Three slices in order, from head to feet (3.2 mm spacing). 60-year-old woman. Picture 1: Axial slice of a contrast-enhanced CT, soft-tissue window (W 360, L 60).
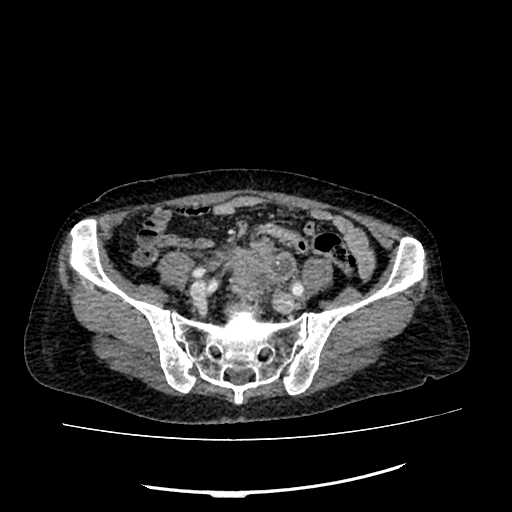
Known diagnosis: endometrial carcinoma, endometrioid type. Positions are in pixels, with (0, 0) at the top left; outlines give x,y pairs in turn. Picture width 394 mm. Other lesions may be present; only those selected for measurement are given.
Pelvic mass: 54 mm in long axis, averaging 65 HU; outline (260,237,272,239,275,251,286,251,292,254,295,261,293,273,286,282,268,288,259,299,243,299,230,286,234,260,238,252,248,247,251,242).
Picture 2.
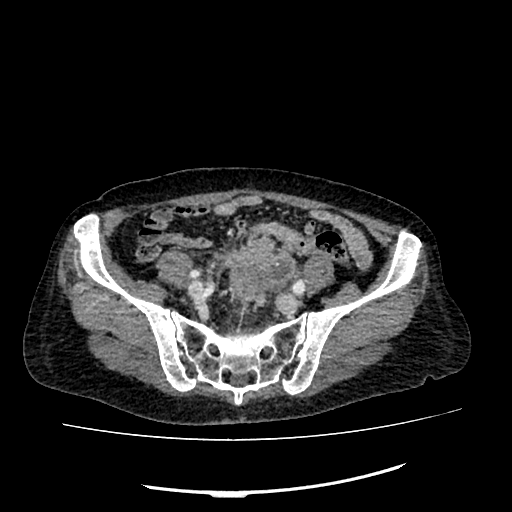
The picture shows a pelvic mass, 55 × 43 mm, mean 65 HU; outline (261,237,269,237,293,256,295,267,287,286,280,290,268,292,256,300,242,301,231,292,230,280,233,270,227,263,227,257,230,253,249,246).
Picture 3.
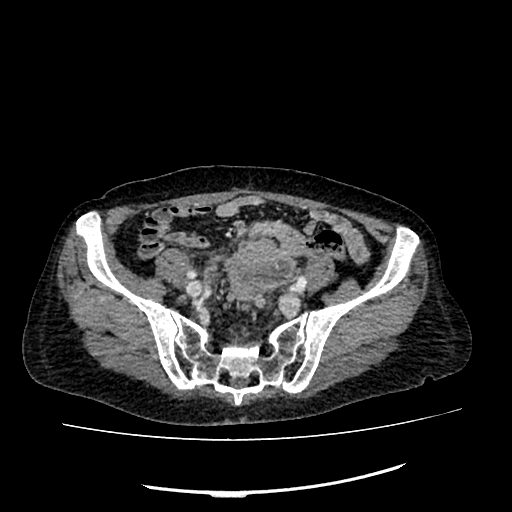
The picture shows a pelvic mass, 56 mm in long axis, averaging 65 HU; outline (258,239,276,242,278,249,297,262,297,270,292,281,268,289,263,296,250,302,235,299,225,271,225,260,236,251,242,241).